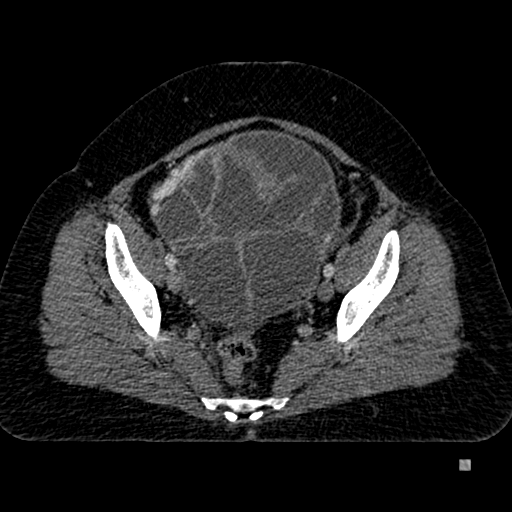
Picture 1: Axial slice of a contrast-enhanced CT (venous phase), soft-tissue window (W 450, L 110).
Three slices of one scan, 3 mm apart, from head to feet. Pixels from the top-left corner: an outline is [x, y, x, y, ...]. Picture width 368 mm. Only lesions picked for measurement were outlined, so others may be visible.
Uterus (wall and tumor together): 146 × 132 mm; outline [248, 131, 270, 131, 290, 135, 314, 149, 327, 164, 333, 176, 337, 192, 337, 217, 334, 232, 318, 270, 314, 288, 308, 299, 288, 312, 271, 317, 254, 329, 236, 330, 211, 320, 190, 302, 168, 245, 152, 221, 153, 195, 161, 182, 184, 159, 208, 145].
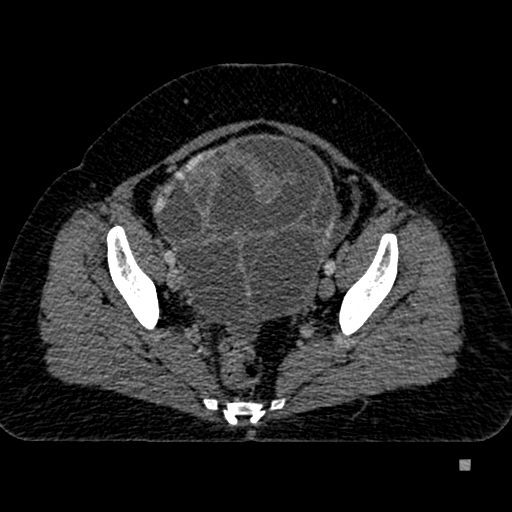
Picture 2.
Uterus (wall and tumor together): 149 × 131 mm; outline [248, 135, 284, 136, 305, 145, 326, 169, 334, 191, 335, 214, 311, 302, 297, 313, 268, 320, 253, 336, 238, 337, 197, 309, 187, 295, 172, 252, 151, 215, 150, 204, 156, 190, 181, 165, 201, 151].
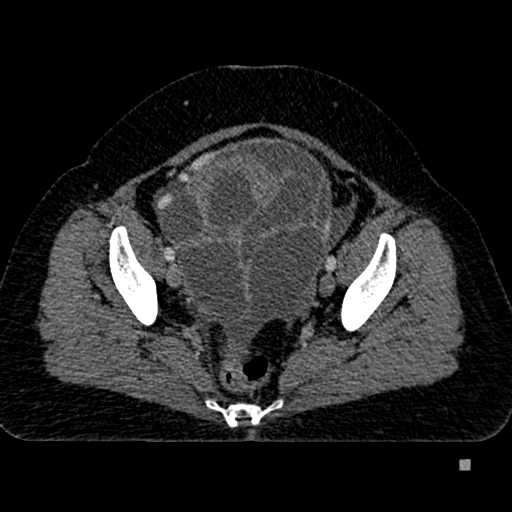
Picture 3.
Uterus (wall and tumor together): 152 × 130 mm; outline [274, 139, 300, 147, 324, 169, 330, 198, 330, 223, 316, 273, 302, 298, 281, 315, 266, 321, 247, 345, 239, 346, 229, 340, 221, 325, 206, 321, 193, 306, 182, 283, 173, 251, 158, 223, 152, 198, 156, 190, 172, 181, 189, 164, 213, 150, 244, 140].
Pathology of the tumor in the uterus: endometrioid endometrial carcinoma.